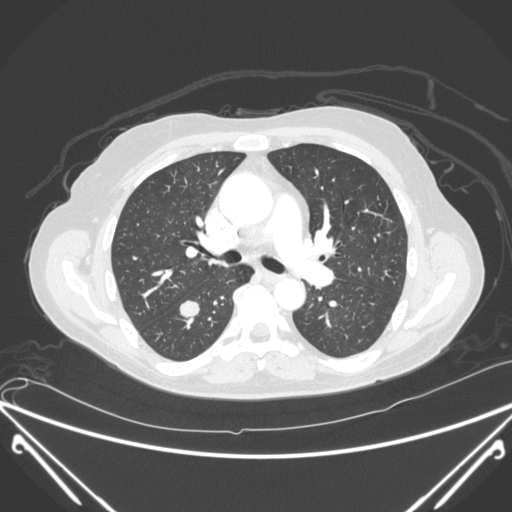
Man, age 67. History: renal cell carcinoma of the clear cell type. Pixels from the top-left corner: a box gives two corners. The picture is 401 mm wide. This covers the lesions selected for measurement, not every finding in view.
Selected for measurement:
- Right pulmonary lesion: 1.5 × 1.3 cm; box x1=180 y1=301 x2=198 y2=316
CT, axial slice through the chest, lung window (W 1500, L −600).